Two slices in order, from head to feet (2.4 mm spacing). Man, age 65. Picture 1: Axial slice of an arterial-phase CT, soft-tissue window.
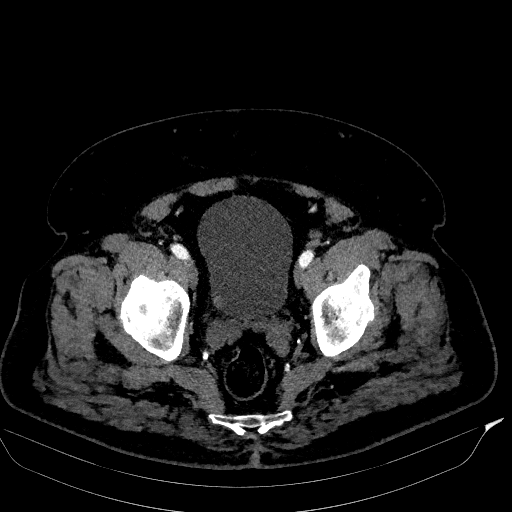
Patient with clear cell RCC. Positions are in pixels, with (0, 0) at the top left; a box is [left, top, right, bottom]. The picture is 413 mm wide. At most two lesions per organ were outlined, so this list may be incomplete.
[{"finding": "outer part of the lesion in the urinary bladder", "details": "12 × 9 mm", "box": "[213, 295, 224, 308]"}]
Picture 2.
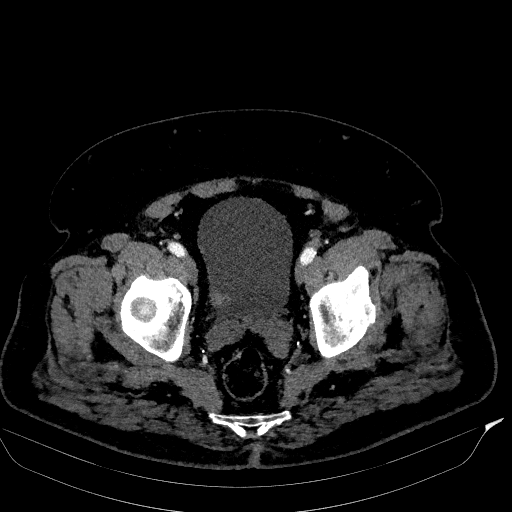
[{"finding": "lesion in the urinary bladder", "details": "14 × 12 mm", "box": "[210, 290, 225, 306]"}]